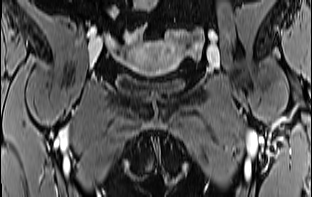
Post-contrast fat-suppressed T1-weighted MRI, coronal reformat.
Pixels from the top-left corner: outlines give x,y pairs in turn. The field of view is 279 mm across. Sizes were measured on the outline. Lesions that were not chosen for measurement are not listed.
- Uterus (wall and tumor together): 65 × 34 mm; outline (139,40,166,40,170,43,184,43,186,46,187,55,174,71,153,77,139,75,115,59,125,49,129,48,130,43)
Pathology of the tumor in the uterus: endometrioid endometrial carcinoma.